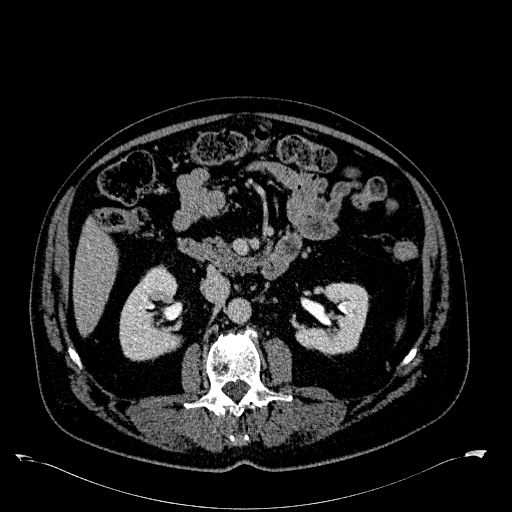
Picture 1: Axial slice of a delayed-phase CT, soft-tissue window (W 300, L 70).
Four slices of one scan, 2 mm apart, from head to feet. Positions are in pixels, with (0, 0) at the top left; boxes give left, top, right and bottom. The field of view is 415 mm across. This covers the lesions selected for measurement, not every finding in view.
Edge of the tumor in the right kidney: 10 × 7 mm; <box>155 275 164 284</box>.
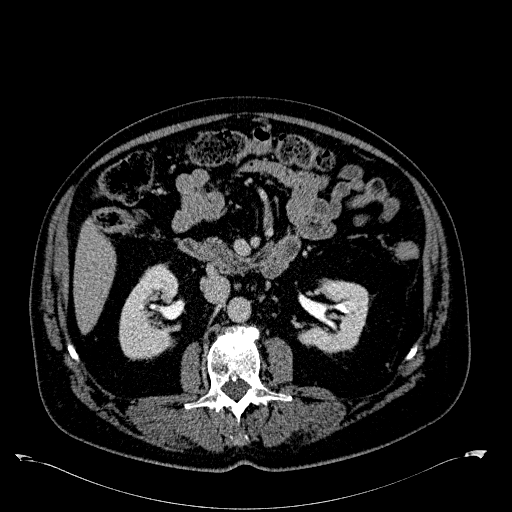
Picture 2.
Outer part of the tumor in the right kidney: 12 mm in long axis; <box>153 273 165 284</box>.
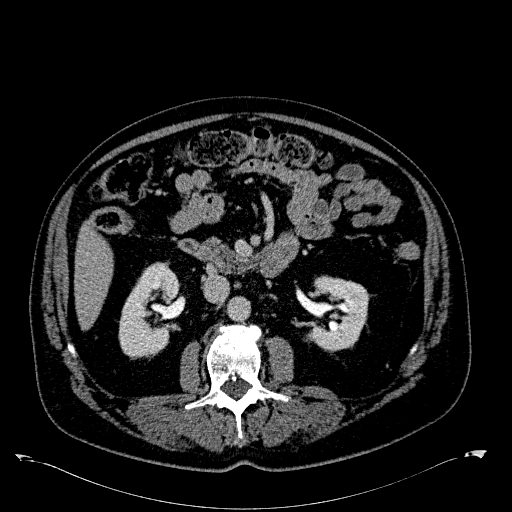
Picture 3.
The edge of the tumor in the right kidney is seen (16 × 14 mm); <box>149 269 166 283</box>.
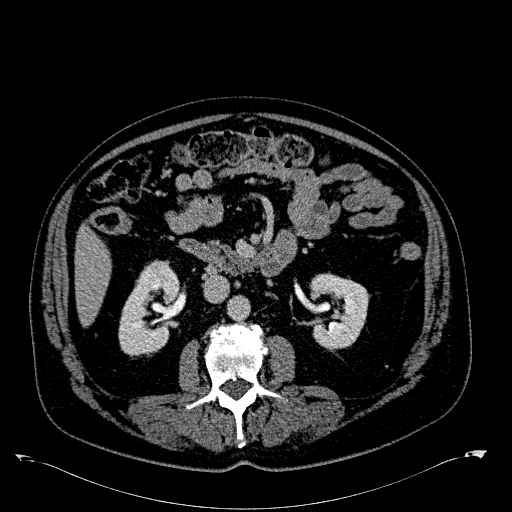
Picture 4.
Outer part of the tumor in the right kidney: 20 × 14 mm; <box>149 263 171 284</box>.